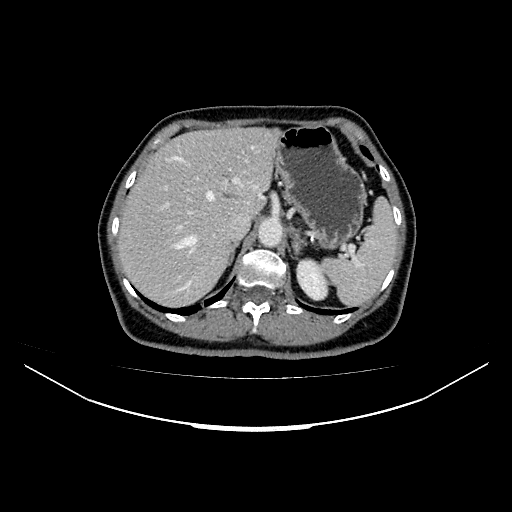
Contrast-enhanced CT (venous phase), axial slice, soft-tissue window, mean of 3 thin slices.
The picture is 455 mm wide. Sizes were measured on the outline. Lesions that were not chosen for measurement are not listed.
The picture shows a left adrenal lesion, 16 mm in long axis.